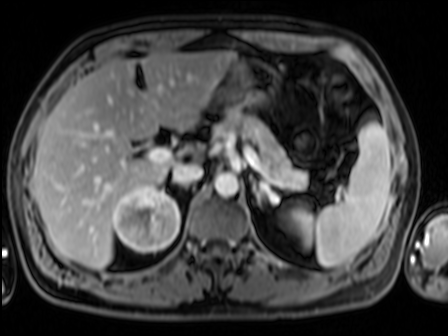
Post-contrast fat-suppressed T1-weighted MRI, axial slice.
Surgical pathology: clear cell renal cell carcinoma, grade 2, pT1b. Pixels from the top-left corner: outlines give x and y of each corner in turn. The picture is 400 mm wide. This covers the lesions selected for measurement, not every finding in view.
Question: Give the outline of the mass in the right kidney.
Answer: <outline>143 187 152 187 165 194 175 202 179 213 179 224 173 239 160 249 148 252 135 250 123 243 117 235 112 218 117 201 127 193</outline>, 61 × 58 mm.